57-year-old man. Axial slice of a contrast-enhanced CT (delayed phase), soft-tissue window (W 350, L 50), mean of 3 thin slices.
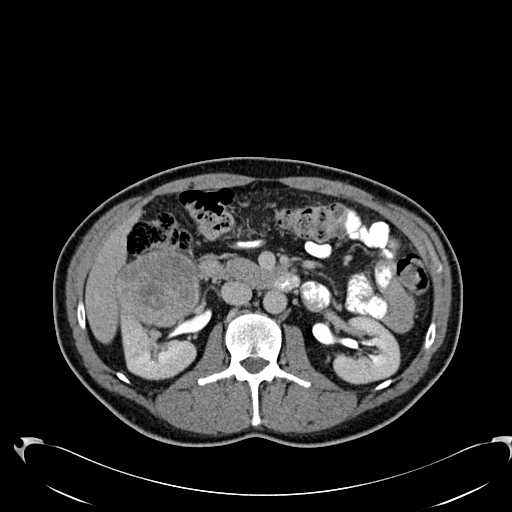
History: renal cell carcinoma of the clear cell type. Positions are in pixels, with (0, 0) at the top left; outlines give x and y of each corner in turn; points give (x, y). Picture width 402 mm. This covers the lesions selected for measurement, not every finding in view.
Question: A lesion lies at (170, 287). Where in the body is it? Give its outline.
Answer: Right renal mass, 67 × 60 mm, averaging 60 HU; <outline>151 252 181 253 193 260 196 269 199 289 197 302 193 309 171 326 158 326 135 319 124 309 118 297 116 278 121 269 138 257</outline>.